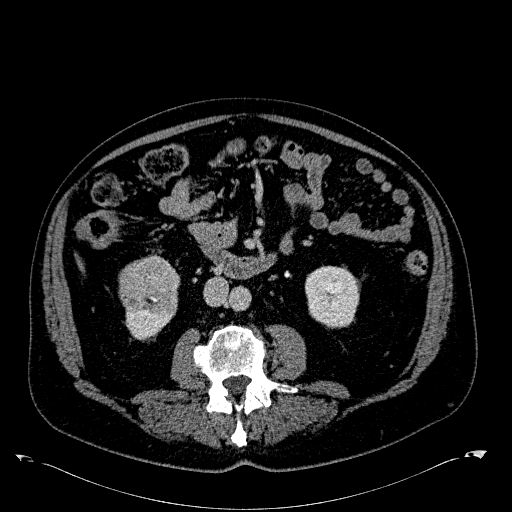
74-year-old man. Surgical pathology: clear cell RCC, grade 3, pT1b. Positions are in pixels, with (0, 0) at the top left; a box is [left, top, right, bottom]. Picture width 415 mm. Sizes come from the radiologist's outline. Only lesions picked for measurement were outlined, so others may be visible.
FINDINGS: Mass in the right kidney: 56 mm in long axis; box [118, 256, 179, 317].
Delayed-phase CT, axial slice, soft-tissue window.